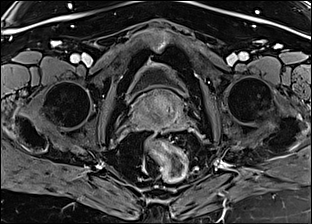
Post-contrast fat-suppressed T1-weighted MRI, axial slice.
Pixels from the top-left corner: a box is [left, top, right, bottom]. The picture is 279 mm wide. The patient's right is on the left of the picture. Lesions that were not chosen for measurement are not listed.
The uterus is seen (47 × 34 mm); box [132, 90, 180, 129].